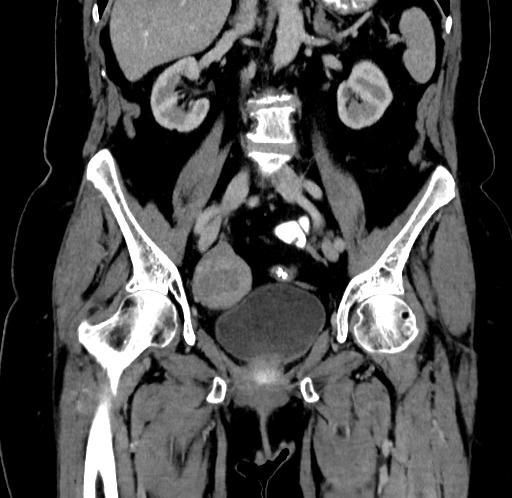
Coronal reformat of a venous-phase CT, soft-tissue window.
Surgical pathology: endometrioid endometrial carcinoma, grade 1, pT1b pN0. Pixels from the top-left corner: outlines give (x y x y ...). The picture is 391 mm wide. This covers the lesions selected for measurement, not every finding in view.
[{"finding": "tumor-bearing uterus", "details": "5.4 × 4.5 cm", "outline": "(225 239 246 263 251 275 251 286 245 297 232 306 206 307 196 302 193 295 194 271 206 253 218 241)"}]